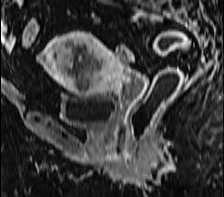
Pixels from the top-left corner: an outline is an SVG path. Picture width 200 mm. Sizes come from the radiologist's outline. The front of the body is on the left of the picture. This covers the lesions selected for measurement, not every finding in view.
The tumor-bearing uterus is seen (8.1 cm in long axis); outline M74 29L88 31L119 60L122 79L120 89L97 95H74L49 75L36 58L53 36Z.
Tissue diagnosis of the tumor in the uterus: endometrioid adenocarcinoma of the endometrium.
Sagittal reformat of a post-contrast fat-suppressed T1-weighted MRI.